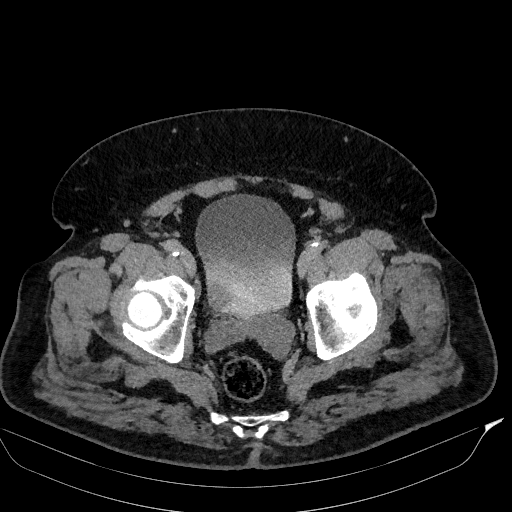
Picture 1: Axial slice of a contrast-enhanced CT (delayed phase), soft-tissue window.
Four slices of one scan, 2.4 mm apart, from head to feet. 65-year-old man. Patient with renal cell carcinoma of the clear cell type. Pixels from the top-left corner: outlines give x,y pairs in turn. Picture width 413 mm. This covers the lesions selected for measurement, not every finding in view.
Selected for measurement:
- Bladder lesion: 2.3 cm in long axis; outline (219,285,227,289,230,297,230,304,228,308,217,310,210,306,207,293,208,286)
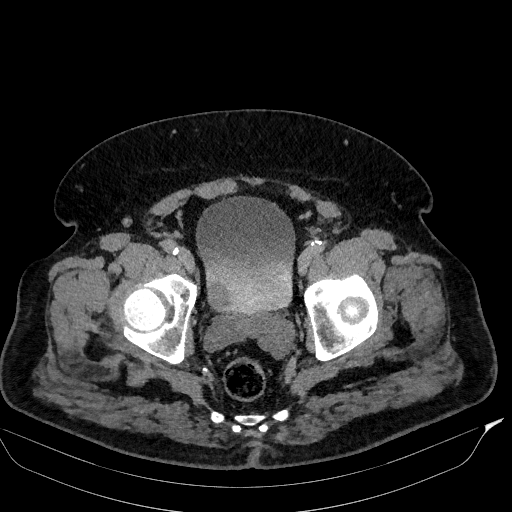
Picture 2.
- Bladder lesion: 2.5 × 2.0 cm; outline (217,282,227,286,231,297,231,301,229,307,221,310,218,310,210,307,207,297,207,287,208,284,210,283)
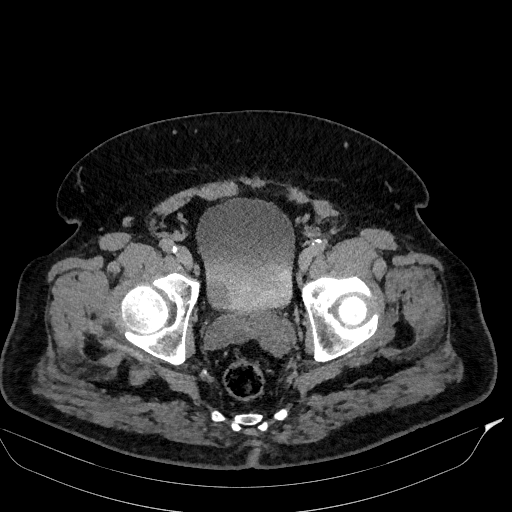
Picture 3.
- Bladder lesion: 2.5 × 2.1 cm; outline (213,280,219,280,225,283,229,288,231,294,230,302,226,306,221,308,217,308,211,306,208,301,207,285,208,282)
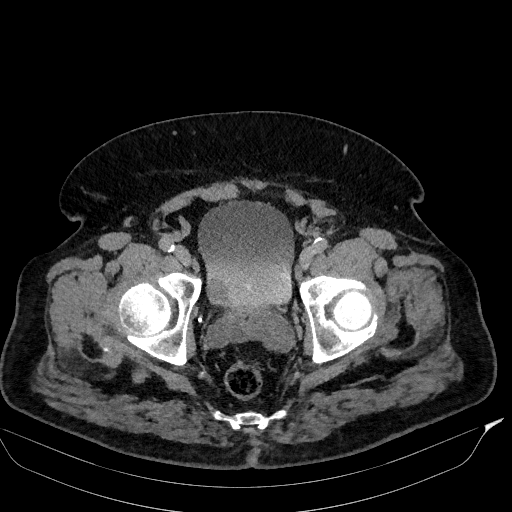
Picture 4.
- Bladder lesion: 2.3 cm in long axis; outline (213,278,224,280,230,289,230,297,224,303,214,304,210,302,208,298,207,285,208,281)